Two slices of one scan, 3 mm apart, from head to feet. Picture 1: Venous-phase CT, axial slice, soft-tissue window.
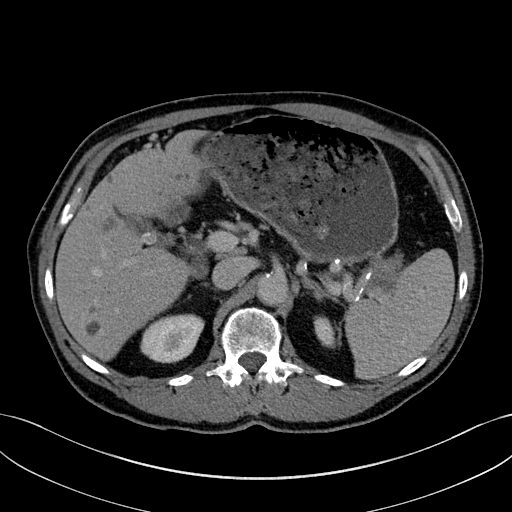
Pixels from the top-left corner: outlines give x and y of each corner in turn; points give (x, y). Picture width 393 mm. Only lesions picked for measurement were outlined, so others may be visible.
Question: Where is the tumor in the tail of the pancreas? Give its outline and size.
Answer: <outline>399 252 404 253 402 269 393 293 389 298 374 299 357 290 356 285 366 266 388 259</outline>, 46 mm in long axis.
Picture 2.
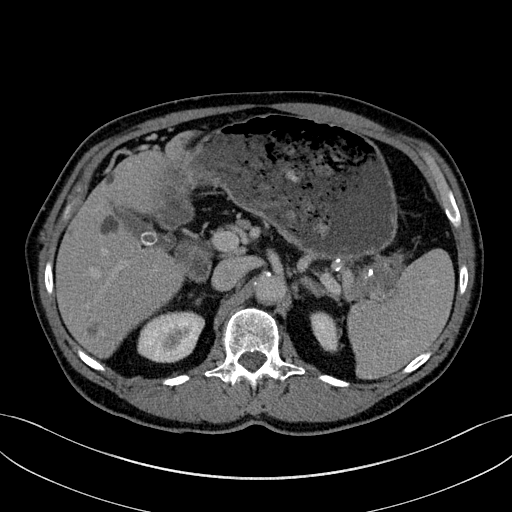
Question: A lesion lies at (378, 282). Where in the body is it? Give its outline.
Answer: Tumor in the tail of the pancreas, 51 mm in long axis; <outline>404 251 405 257 402 261 406 266 401 272 399 280 390 296 378 300 366 296 356 297 354 287 360 267 369 265 375 257 392 257 397 252</outline>.
Pathology of the tumor in the tail of the pancreas: ductal adenocarcinoma of the pancreas.